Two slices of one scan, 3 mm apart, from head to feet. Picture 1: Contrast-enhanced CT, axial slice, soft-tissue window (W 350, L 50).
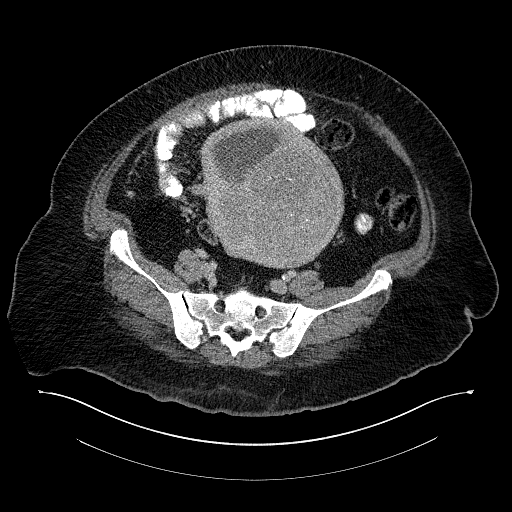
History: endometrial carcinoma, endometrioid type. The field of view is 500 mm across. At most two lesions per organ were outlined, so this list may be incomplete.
The uterus with the tumor inside it is seen (157 × 133 mm, mean 65 HU).
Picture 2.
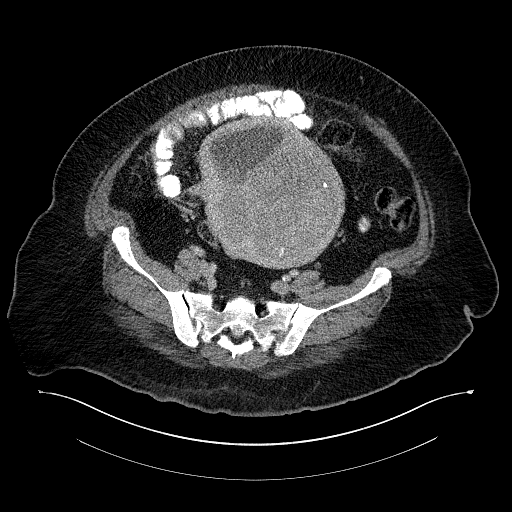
Uterus with the tumor inside it: 160 mm in long axis, about 65 HU.